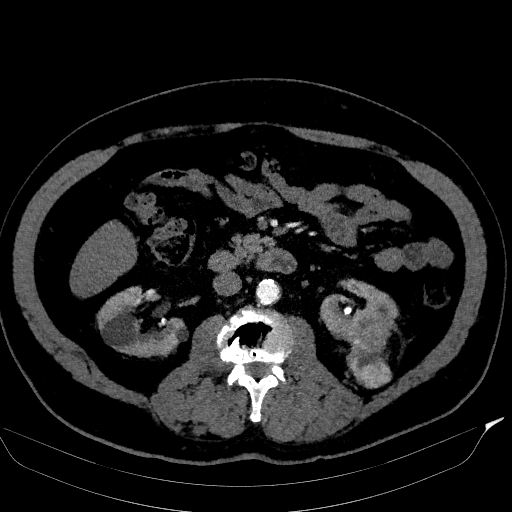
Contrast-enhanced CT (arterial phase), axial slice, soft-tissue window (W 300, L 70).
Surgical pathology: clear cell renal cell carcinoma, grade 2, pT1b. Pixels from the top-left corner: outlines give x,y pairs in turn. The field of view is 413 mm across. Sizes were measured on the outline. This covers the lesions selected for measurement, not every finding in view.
Measured lesion: A tumor in the left kidney is seen (66 × 33 mm, about 55 HU); outline (377,306,389,312,392,320,383,352,391,377,382,385,370,387,354,376,349,364,349,354,359,317,368,308).